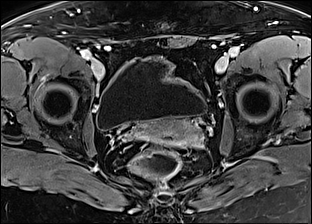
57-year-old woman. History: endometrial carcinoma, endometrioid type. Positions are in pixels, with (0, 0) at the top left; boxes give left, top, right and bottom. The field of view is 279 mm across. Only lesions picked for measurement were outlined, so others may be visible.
Outer part of the uterus: 4.7 × 2.0 cm; <box>140 120 192 142</box>.
Axial slice of a post-contrast fat-suppressed T1-weighted MRI.